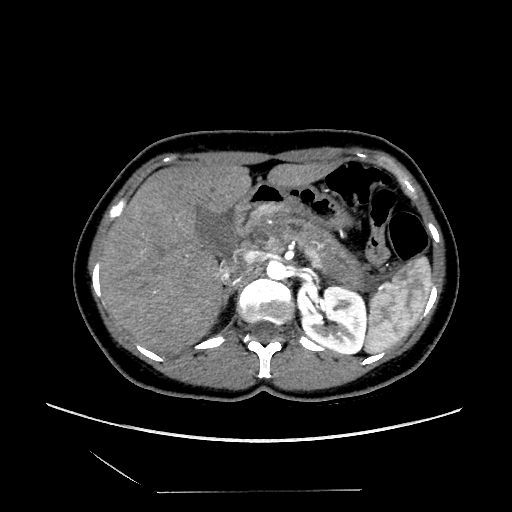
Picture 1: Axial slice of an arterial-phase CT, soft-tissue window (W 300, L 70).
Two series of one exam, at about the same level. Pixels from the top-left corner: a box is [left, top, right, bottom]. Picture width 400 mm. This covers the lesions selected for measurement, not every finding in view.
FINDINGS: Pancreatic head mass: 2.3 × 2.0 cm, averaging 70 HU; box [260, 210, 287, 234].
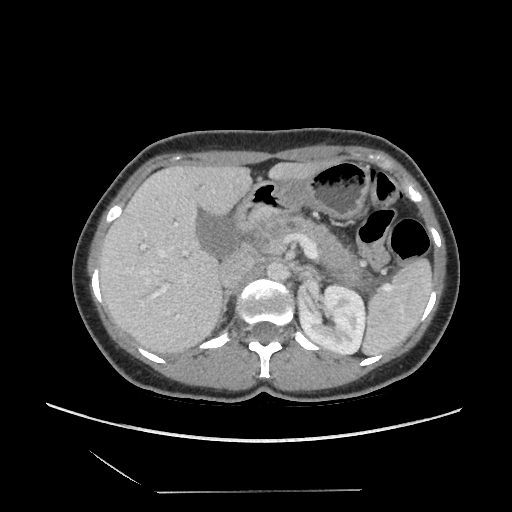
Picture 2: Axial slice of a contrast-enhanced CT (venous phase), soft-tissue window (W 400, L 40).
FINDINGS: The picture shows a pancreatic head mass, 2.1 × 1.9 cm, averaging 80 HU; box [263, 215, 287, 238].
Mean attenuation of the pancreatic head mass: 70 HU on picture 1 (arterial phase) and 80 HU on picture 2 (venous phase).
IMPRESSION: Pathology of the pancreatic head mass: ductal adenocarcinoma of the pancreas.